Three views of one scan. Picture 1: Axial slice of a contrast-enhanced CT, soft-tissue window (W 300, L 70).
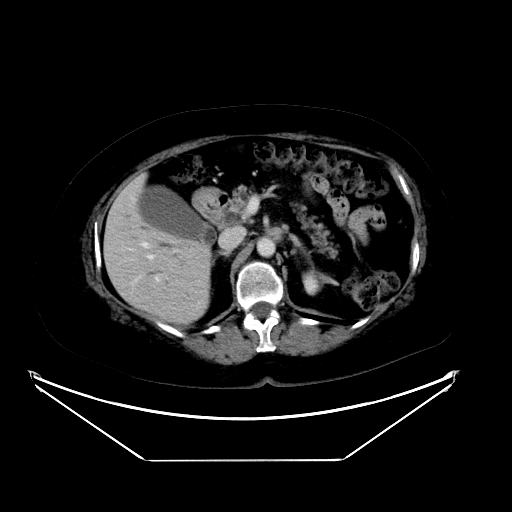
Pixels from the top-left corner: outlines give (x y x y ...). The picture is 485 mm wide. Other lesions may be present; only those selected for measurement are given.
- Retroperitoneal lymph node: 19 × 15 mm, about 70 HU; outline (277 227 286 231 285 237 280 242 276 242 268 235 268 229)
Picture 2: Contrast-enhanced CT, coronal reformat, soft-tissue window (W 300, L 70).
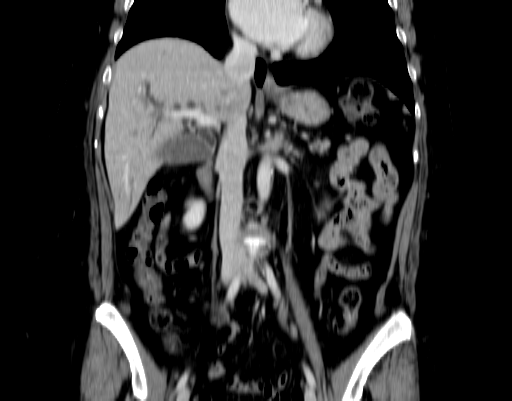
- Retroperitoneal lymph node: 28 × 15 mm, mean 80 HU; outline (274 132 284 132 282 136 286 141 280 149 260 149 259 145 264 144 267 140 272 139 274 136)
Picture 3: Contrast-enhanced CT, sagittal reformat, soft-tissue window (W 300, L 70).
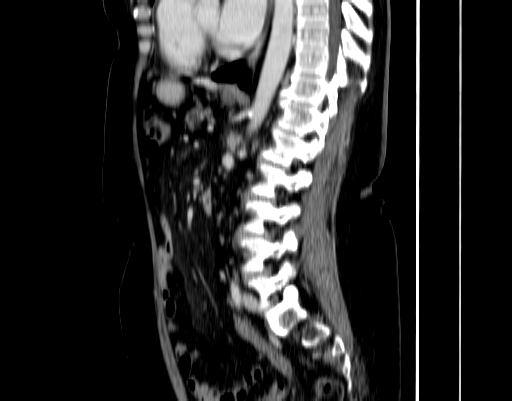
- Retroperitoneal lymph node: 15 mm in short axis, mean 80 HU; outline (230 132 236 132 242 140 237 143 235 149 228 149 225 138)
Over the whole scan the retroperitoneal lymph node measures 22 × 15 mm across and 18 mm from top to bottom, about 2.3 mL.